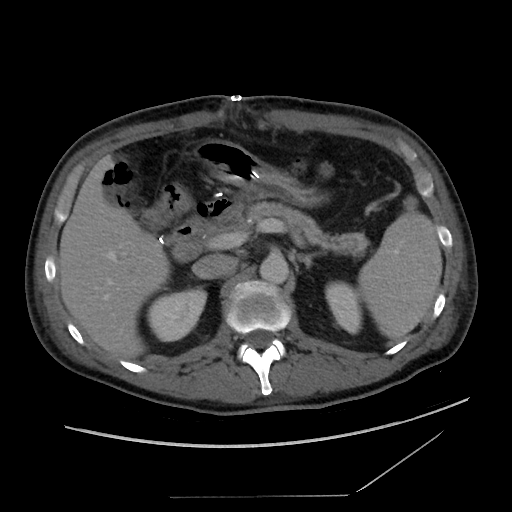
Picture 1: Contrast-enhanced CT, axial slice, soft-tissue window.
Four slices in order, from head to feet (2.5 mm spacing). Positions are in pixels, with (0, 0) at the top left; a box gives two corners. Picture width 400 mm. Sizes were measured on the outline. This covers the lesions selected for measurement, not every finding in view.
[{"finding": "perihepatic lymph node", "details": "2.3 × 1.6 cm", "box": "x1=172 y1=241 x2=201 y2=262"}]
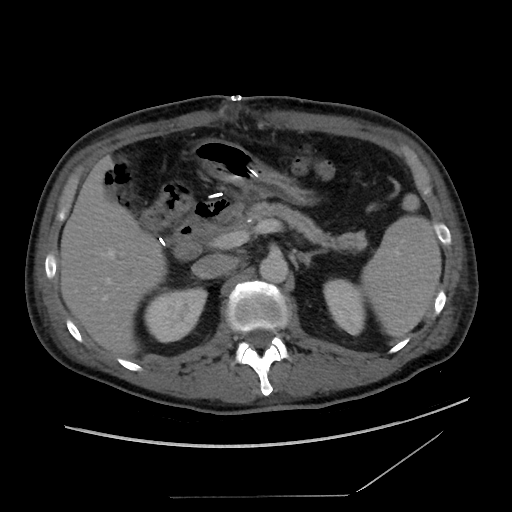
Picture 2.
[{"finding": "perihepatic lymph node", "details": "2.4 × 1.6 cm", "box": "x1=174 y1=240 x2=203 y2=261"}]
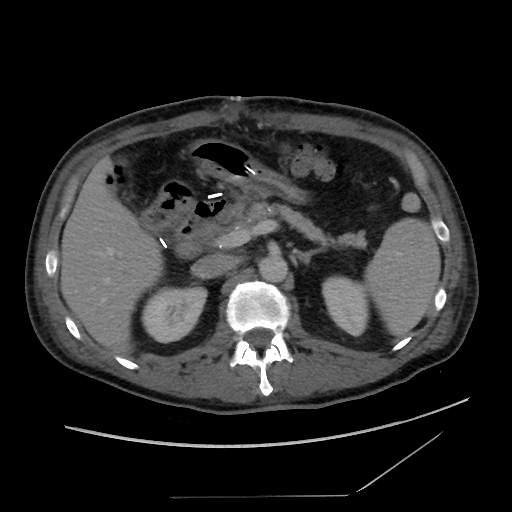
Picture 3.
[{"finding": "perihepatic lymph node", "details": "2.0 × 1.5 cm", "box": "x1=175 y1=241 x2=199 y2=259"}]
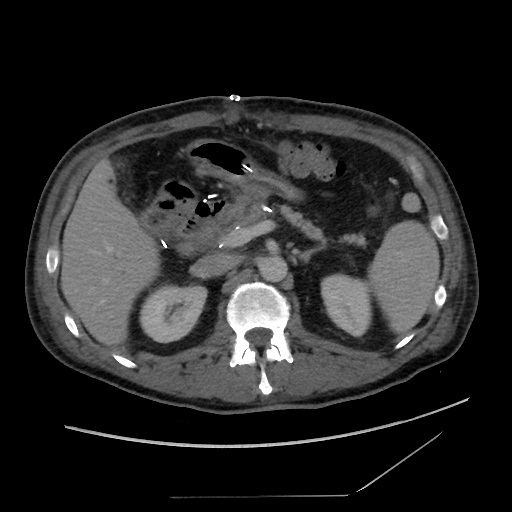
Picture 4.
[{"finding": "perihepatic lymph node", "details": "1.8 × 1.3 cm", "box": "x1=175 y1=242 x2=197 y2=257"}, {"finding": "mass in the pancreas", "details": "3.1 × 2.4 cm", "box": "x1=232 y1=192 x2=266 y2=223"}]
Pathology of the mass in the pancreas: ductal adenocarcinoma of the pancreas.